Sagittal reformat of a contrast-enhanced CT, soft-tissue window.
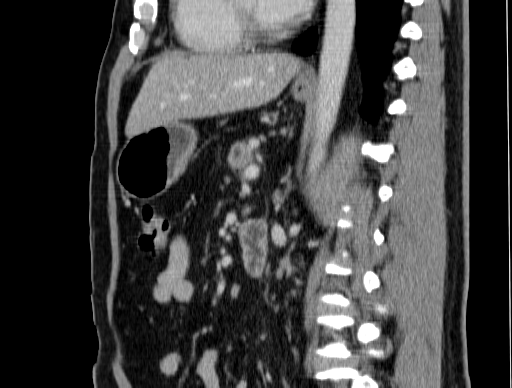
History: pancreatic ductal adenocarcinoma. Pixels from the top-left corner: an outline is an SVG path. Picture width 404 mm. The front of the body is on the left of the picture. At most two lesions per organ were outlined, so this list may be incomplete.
[{"finding": "mass in the body of the pancreas", "details": "2.2 × 1.8 cm", "outline": "M229 146H244L252 155L248 166H231Z"}]